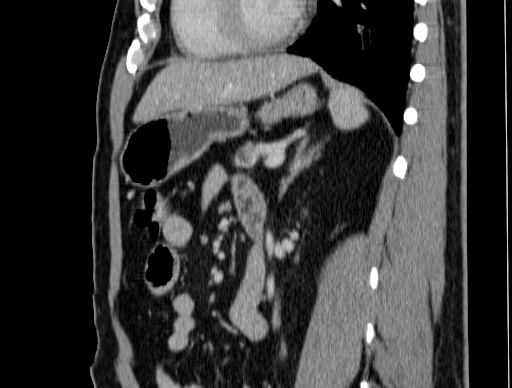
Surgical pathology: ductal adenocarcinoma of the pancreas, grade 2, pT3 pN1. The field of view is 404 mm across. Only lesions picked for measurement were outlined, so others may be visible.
- Pancreatic body mass: 18 × 12 mm
Sagittal reformat of a contrast-enhanced CT, soft-tissue window (W 350, L 50).